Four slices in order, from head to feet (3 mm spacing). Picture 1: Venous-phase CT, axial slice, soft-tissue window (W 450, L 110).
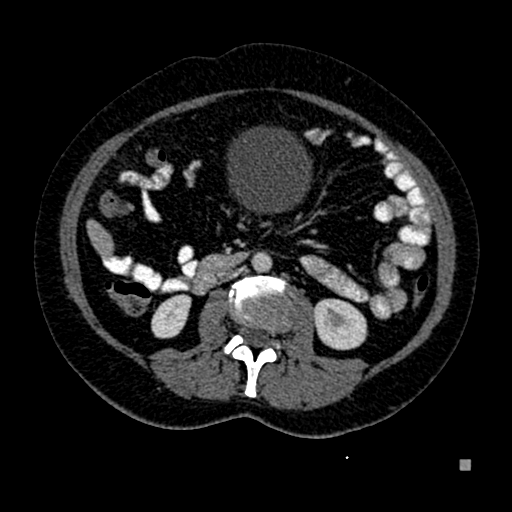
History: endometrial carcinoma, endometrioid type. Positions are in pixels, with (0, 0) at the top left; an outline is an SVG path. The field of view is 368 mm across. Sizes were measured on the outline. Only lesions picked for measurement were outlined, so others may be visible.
The picture shows the outer part of the uterus, 65 mm in long axis; outline M260 126L275 127L284 129L300 139L309 157L310 173L307 186L299 202L288 210L277 213L258 212L241 204L231 193L226 175V158L229 144L243 132Z.
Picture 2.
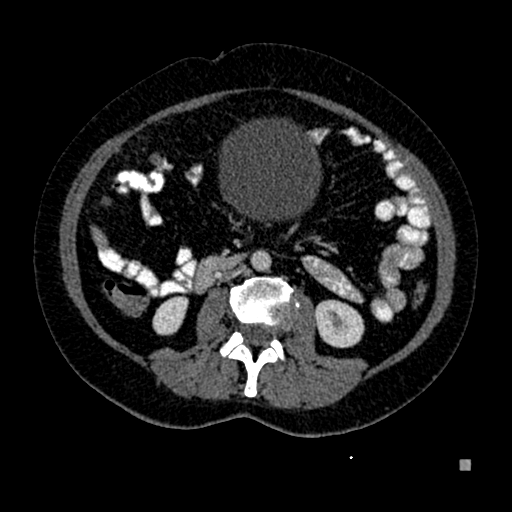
The picture shows the outer part of the uterus, 78 × 74 mm; outline M261 118L288 119L300 127L315 150L320 172L317 193L309 207L294 217L278 220L262 219L241 212L224 196L218 173L222 146L231 131Z.
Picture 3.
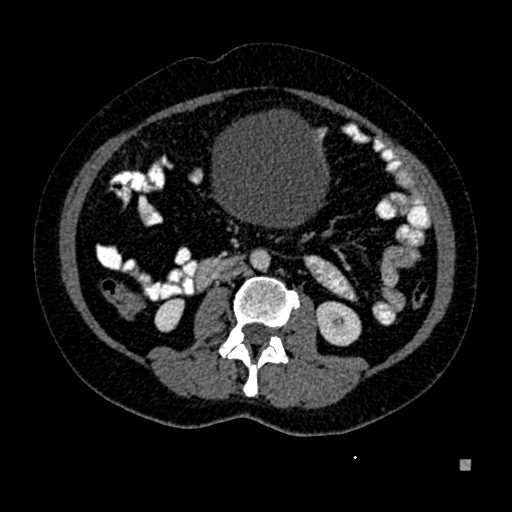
The picture shows the edge of the uterus, 89 mm in long axis; outline M270 108L292 111L308 124L321 147L328 172L324 196L316 212L297 223L282 227L263 225L236 216L219 202L212 180L213 153L221 133L230 125Z.
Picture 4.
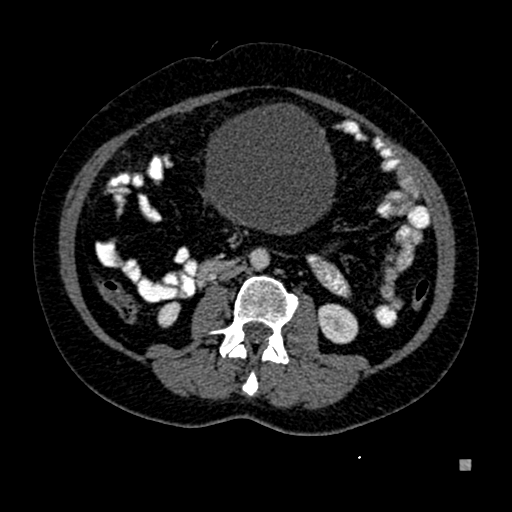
The uterus is seen (100 mm in long axis, about 15 HU); outline M277 104L297 106L313 119L321 130L336 172L332 200L322 218L285 234L263 231L233 220L213 205L207 196L205 184L206 152L212 134L219 124L244 112Z.